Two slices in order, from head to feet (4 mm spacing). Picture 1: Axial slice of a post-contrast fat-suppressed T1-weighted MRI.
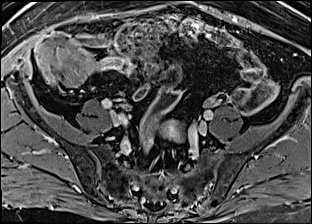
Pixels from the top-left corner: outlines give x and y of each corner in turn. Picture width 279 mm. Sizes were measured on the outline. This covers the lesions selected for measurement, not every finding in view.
The outer part of the uterus is seen (2.6 cm in long axis); <outline>172 119 178 120 185 132 185 139 182 142 176 142 163 138 159 134 159 125</outline>.
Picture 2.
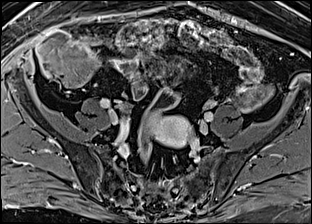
The picture shows the uterus (wall and tumor together), 4.4 cm in long axis; <outline>157 110 162 112 163 116 178 115 185 117 189 123 186 146 179 148 172 147 153 138 148 133 146 125 146 119 148 113</outline>.